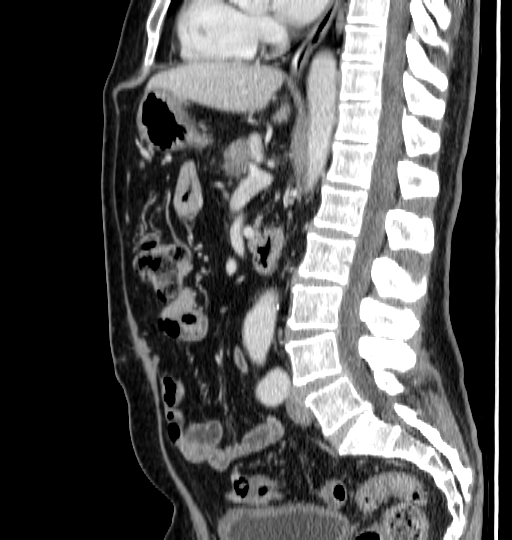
Venous-phase CT, sagittal reformat, soft-tissue window (W 350, L 50).
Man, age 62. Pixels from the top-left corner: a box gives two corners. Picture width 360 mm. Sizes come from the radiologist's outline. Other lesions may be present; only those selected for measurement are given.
- Region outlined as the pancreatic duct: box x1=221 y1=139 x2=251 y2=175